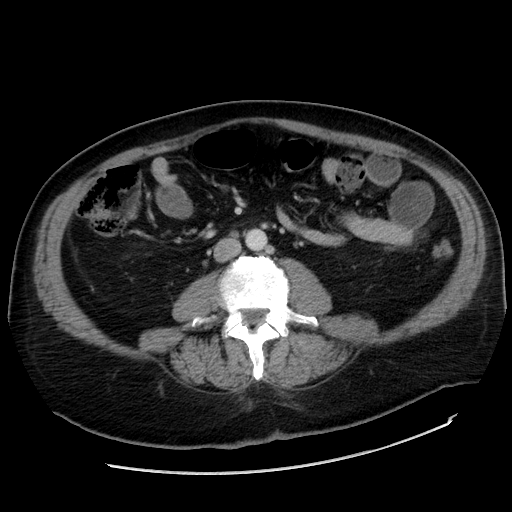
TECHNIQUE: Contrast-enhanced CT, axial slice, soft-tissue window.
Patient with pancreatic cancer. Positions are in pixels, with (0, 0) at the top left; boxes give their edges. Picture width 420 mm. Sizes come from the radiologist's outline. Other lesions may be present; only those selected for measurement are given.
FINDINGS: Mesenteric lymph node: 8 mm in short axis; box (left=219, top=184, right=229, bottom=193).